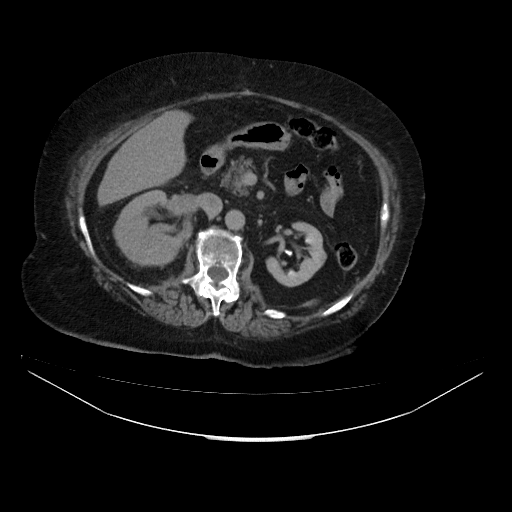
Picture 1: Axial slice of a CT, soft-tissue window.
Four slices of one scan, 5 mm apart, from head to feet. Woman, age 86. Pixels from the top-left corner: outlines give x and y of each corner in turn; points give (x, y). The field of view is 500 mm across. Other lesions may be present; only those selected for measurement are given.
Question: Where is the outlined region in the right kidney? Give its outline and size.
Answer: <outline>124 214 143 216 151 230 177 242 178 252 176 258 161 264 144 264 127 258 115 237 116 221</outline>, 6.9 cm in long axis.
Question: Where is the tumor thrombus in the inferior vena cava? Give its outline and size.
Answer: <outline>209 192 217 195 220 201 219 206 214 209 208 209 201 205 194 211 186 213 169 211 166 207 167 202 174 195 189 194 198 196</outline>, 5.4 × 1.9 cm.
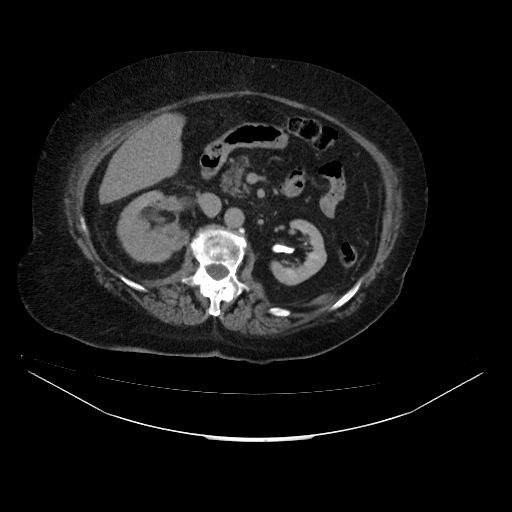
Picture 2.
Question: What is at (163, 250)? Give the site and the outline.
Answer: Edge of the outlined region in the right kidney, 6.2 × 3.5 cm; <outline>137 217 146 222 153 232 171 243 173 249 172 256 159 262 142 262 132 257 126 251 117 232 120 219</outline>.
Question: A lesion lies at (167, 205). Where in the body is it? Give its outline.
Answer: Edge of the tumor thrombus in the inferior vena cava, 3.2 × 1.4 cm; <outline>172 196 180 198 190 197 193 200 192 206 180 210 165 208 161 204 162 201</outline>.
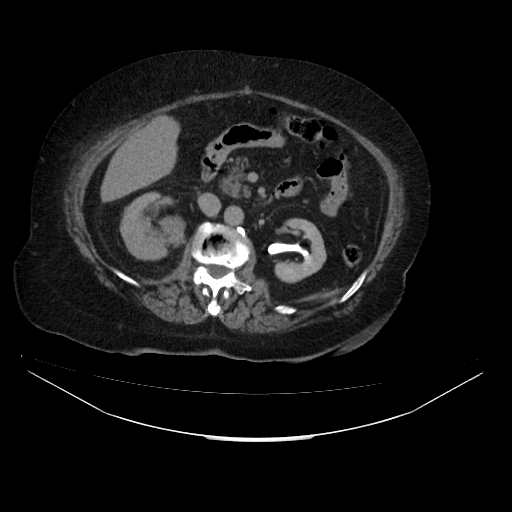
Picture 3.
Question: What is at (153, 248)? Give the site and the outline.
Answer: Edge of the outlined region in the right kidney, 5.6 × 3.1 cm; <outline>127 216 136 216 142 219 149 229 159 234 165 242 165 255 159 259 141 259 132 254 119 232 120 220</outline>.
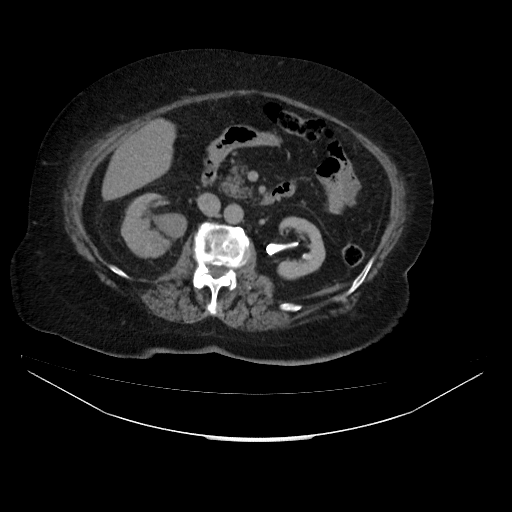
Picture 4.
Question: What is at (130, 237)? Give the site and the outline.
Answer: Outer part of the outlined region in the right kidney, 5.2 × 2.9 cm; <outline>130 217 135 218 147 228 158 233 164 245 164 252 155 256 142 257 137 256 129 249 122 235 120 225 122 219</outline>.